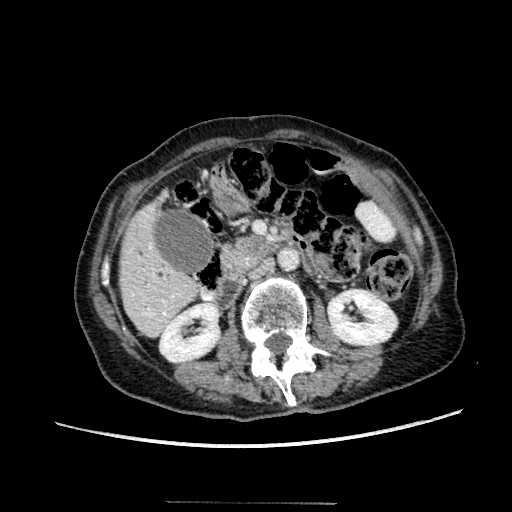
Picture 1: Venous-phase CT, axial slice, soft-tissue window (W 350, L 50).
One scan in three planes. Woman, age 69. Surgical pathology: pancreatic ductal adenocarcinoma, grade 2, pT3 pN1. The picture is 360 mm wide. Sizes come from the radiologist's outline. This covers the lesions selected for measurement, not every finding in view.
Selected for measurement: A pancreatic mass is seen (20 × 16 mm, about 75 HU).
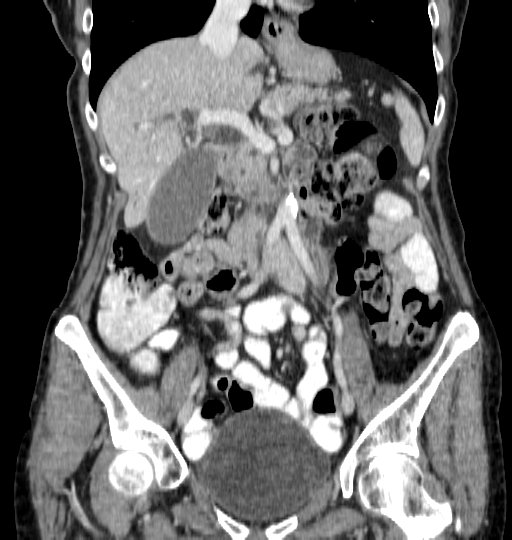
Picture 2: Coronal reformat of a venous-phase CT, soft-tissue window (W 350, L 50).
A pancreatic mass is seen (21 × 15 mm, about 70 HU).
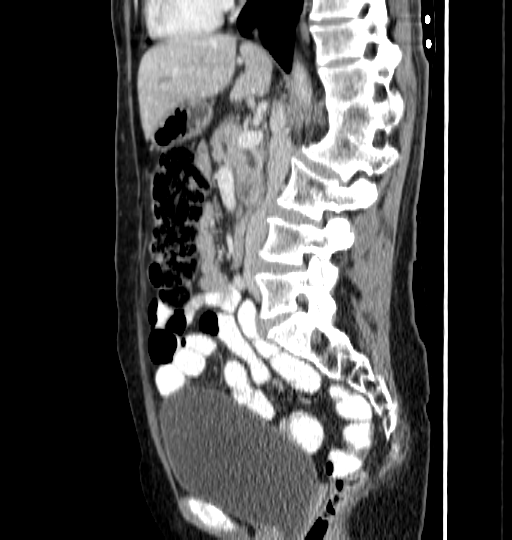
Picture 3: Venous-phase CT, sagittal reformat, soft-tissue window (W 350, L 50).
The picture shows a pancreatic mass, 18 mm in long axis, about 60 HU.
In three dimensions the pancreatic mass is 20 × 16 × 14 mm (long axis, short axis, height), with a volume near 2.5 mL.